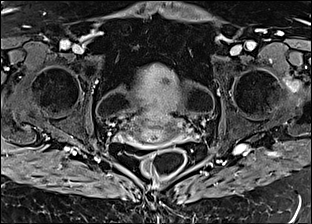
TECHNIQUE: Post-contrast fat-suppressed T1-weighted MRI, axial slice.
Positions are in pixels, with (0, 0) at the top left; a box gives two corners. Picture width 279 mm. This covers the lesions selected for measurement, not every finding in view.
FINDINGS: Uterus: 52 mm in long axis; box x1=134 y1=62 x2=180 y2=119.